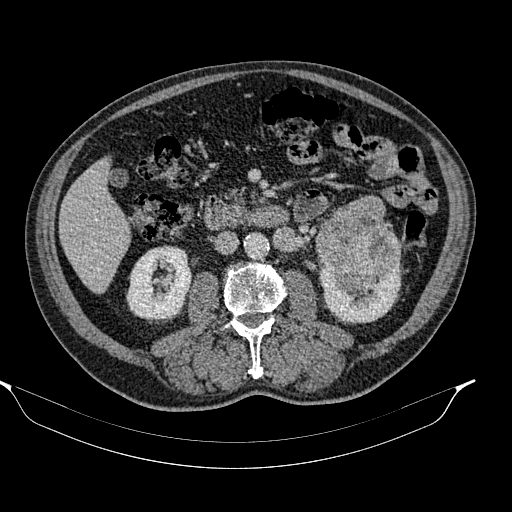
Picture 1: Axial slice of a venous-phase CT, soft-tissue window.
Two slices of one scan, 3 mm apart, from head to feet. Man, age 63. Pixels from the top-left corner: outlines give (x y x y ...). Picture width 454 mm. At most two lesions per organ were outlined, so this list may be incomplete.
| Finding | Details | Position |
|---|---|---|
| Retroperitoneal lymph node | 2.5 × 2.1 cm | outline (284 226 287 227 294 232 297 243 297 246 294 250 286 252 279 250 275 245 274 243 274 235 276 230 279 227) |
| Mass in the left kidney | 9.0 cm in long axis | outline (365 196 377 196 384 203 386 219 398 240 398 264 395 270 363 279 354 291 340 290 332 284 330 273 318 256 318 233 323 223 341 207) |
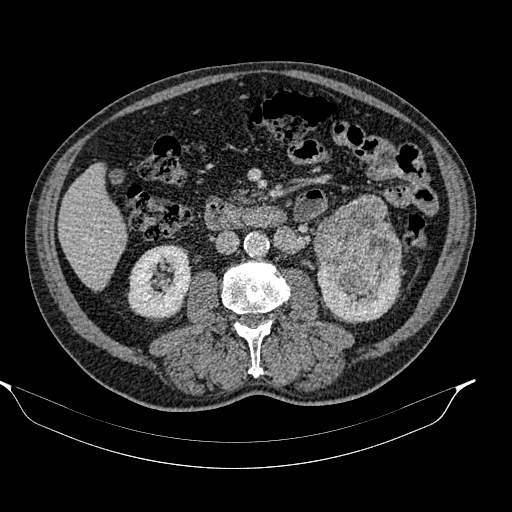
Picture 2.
| Finding | Details | Position |
|---|---|---|
| Retroperitoneal lymph node | 2.1 cm in short axis | outline (285 226 295 232 299 245 297 252 287 253 275 246 273 236 276 228) |
| Mass in the left kidney | 8.9 × 7.8 cm | outline (362 196 377 196 385 204 386 217 399 243 400 256 397 268 387 276 357 289 338 288 330 283 316 255 317 230 321 222 340 206) |
Pathology of the mass in the left kidney: renal cell carcinoma of the clear cell type.